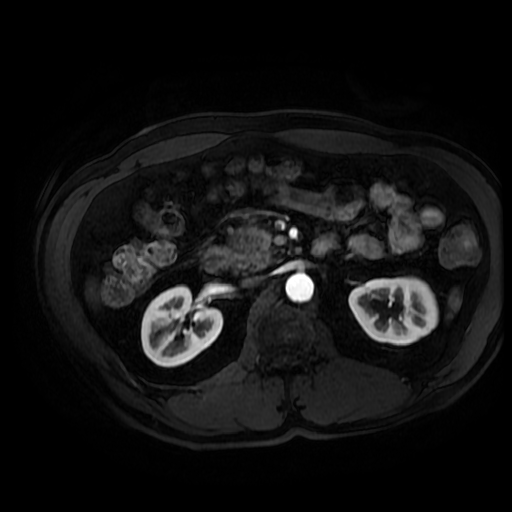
Picture 1: Post-contrast fat-suppressed T1-weighted MRI, axial slice.
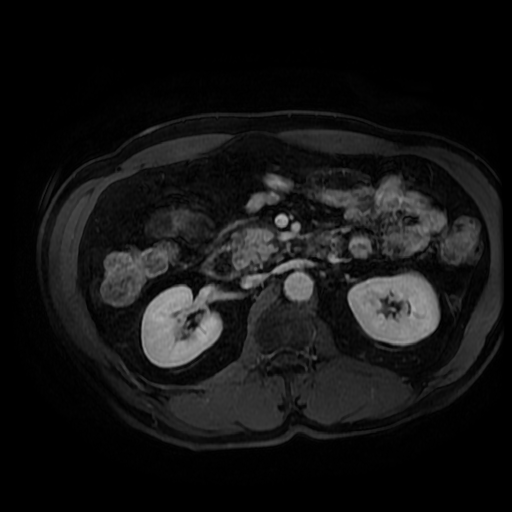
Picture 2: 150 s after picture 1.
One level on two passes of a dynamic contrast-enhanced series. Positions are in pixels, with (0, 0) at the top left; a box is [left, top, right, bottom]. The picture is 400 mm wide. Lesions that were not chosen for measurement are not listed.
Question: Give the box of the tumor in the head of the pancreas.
Answer: Box [242, 226, 273, 249], 25 × 19 mm.
The tumor in the head of the pancreas proved to be pancreatic ductal adenocarcinoma.